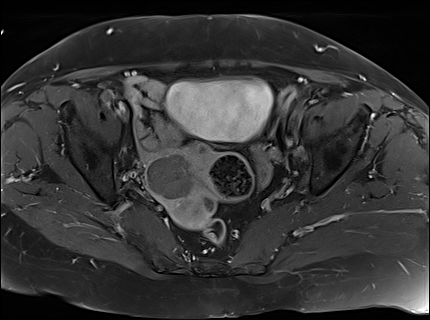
Picture 1: Post-contrast fat-suppressed T1-weighted MRI, axial slice.
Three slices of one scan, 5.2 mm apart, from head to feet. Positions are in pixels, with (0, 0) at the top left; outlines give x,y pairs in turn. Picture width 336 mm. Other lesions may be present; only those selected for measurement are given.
FINDINGS: The picture shows the tumor-bearing uterus, 8.8 × 7.0 cm; outline (192,141,205,143,214,151,239,152,246,157,254,177,253,191,247,199,235,203,218,203,216,211,199,230,185,230,176,226,162,205,149,194,142,180,145,167,154,155).
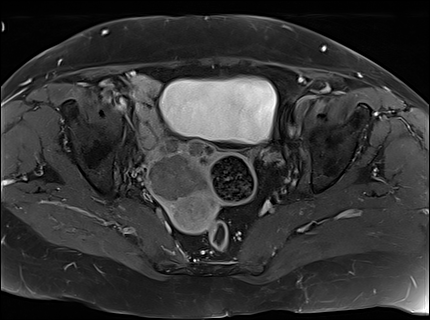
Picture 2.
FINDINGS: The tumor-bearing uterus is seen (8.9 × 7.3 cm); outline (171,140,202,141,218,150,244,155,255,173,256,189,254,196,245,202,220,207,215,221,205,231,187,233,171,223,150,194,144,177,145,166,153,150,161,143).
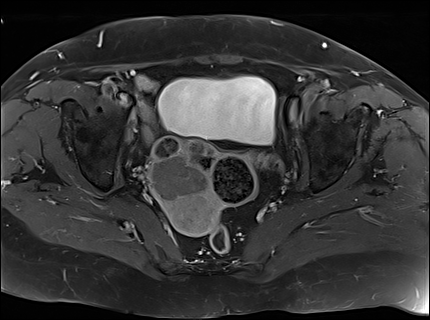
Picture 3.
FINDINGS: Tumor-bearing uterus: 9.2 × 7.6 cm; outline (170,133,185,139,206,140,221,152,244,155,252,163,257,174,259,189,256,198,242,206,221,211,217,225,203,235,189,237,179,233,149,190,146,163,153,141,158,136).
IMPRESSION: Tissue diagnosis of the tumor in the uterus: endometrioid endometrial carcinoma.